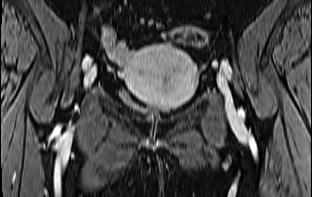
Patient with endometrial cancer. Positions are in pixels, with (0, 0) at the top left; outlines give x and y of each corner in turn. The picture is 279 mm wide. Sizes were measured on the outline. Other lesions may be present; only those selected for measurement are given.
Tumor-bearing uterus: 71 × 61 mm; <outline>171 43 187 52 196 63 196 89 187 102 173 111 149 109 147 106 149 103 135 97 119 75 135 52 147 45</outline>.
Post-contrast fat-suppressed T1-weighted MRI, coronal reformat.